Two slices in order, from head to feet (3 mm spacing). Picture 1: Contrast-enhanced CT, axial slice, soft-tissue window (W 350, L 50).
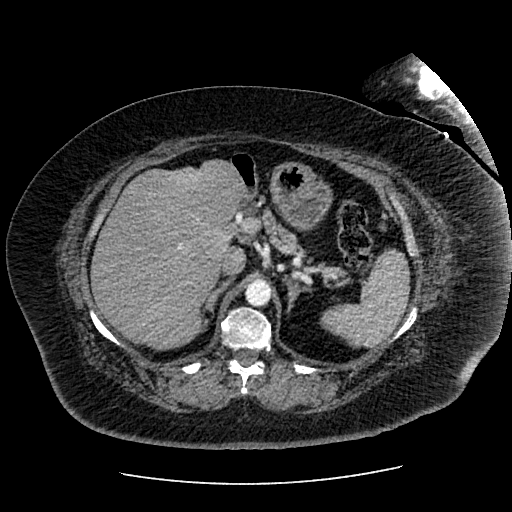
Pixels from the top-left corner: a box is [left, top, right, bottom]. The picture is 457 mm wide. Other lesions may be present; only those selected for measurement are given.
FINDINGS: A right adrenal lesion is seen (1.6 cm in long axis, averaging −35 HU); box [202, 306, 214, 323].
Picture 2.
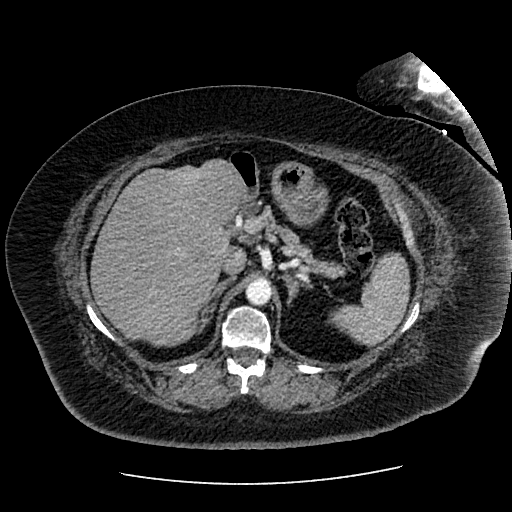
FINDINGS: A right adrenal lesion is seen (1.3 × 1.0 cm, mean −5 HU); box [201, 309, 212, 321].